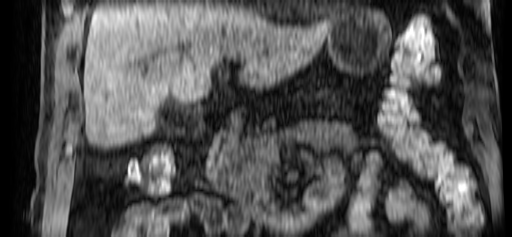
TECHNIQUE: Coronal reformat of a fat-suppressed T1-weighted MRI.
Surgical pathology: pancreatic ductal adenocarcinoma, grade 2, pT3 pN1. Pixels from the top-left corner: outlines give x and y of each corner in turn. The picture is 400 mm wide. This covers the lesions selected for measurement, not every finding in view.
FINDINGS: The picture shows a mass in the head of the pancreas, 42 mm in long axis; <outline>235 150 255 150 266 155 269 161 257 170 252 182 248 184 252 190 251 191 239 191 228 181 218 176 225 168 223 164 226 161 223 158</outline>.